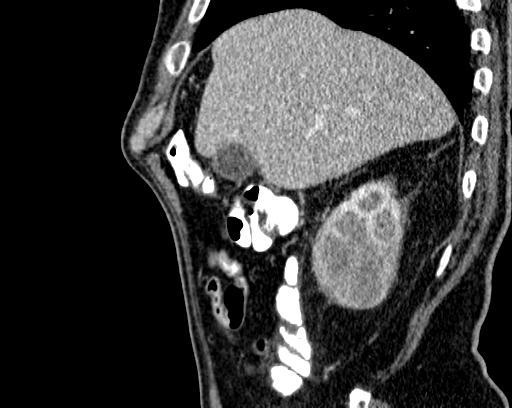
Sagittal reformat of a venous-phase CT, soft-tissue window (W 360, L 60).
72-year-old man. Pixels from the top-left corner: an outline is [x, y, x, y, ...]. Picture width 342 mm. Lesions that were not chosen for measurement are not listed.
- Region outlined for the tumor in the right kidney: 72 mm in long axis, about 85 HU; outline [346, 208, 364, 212, 366, 217, 377, 216, 383, 210, 388, 210, 402, 223, 403, 232, 396, 262, 396, 276, 385, 299, 372, 308, 344, 308, 332, 301, 318, 286, 312, 272, 312, 244, 323, 223, 335, 218, 338, 212, 343, 212]
The tumor in the right kidney proved to be renal cell carcinoma of the clear cell type.